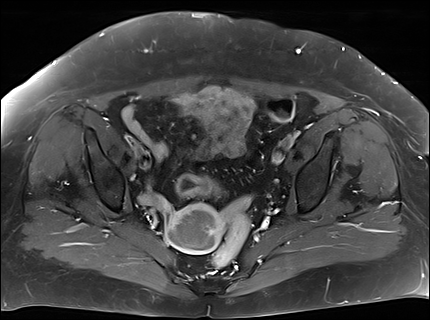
Picture 1: Axial slice of a post-contrast fat-suppressed T1-weighted MRI.
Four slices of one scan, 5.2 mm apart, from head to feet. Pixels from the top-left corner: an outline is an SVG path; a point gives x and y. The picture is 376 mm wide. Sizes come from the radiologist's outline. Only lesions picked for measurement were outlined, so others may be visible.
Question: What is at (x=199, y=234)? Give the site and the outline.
Answer: Endometrial mass, 4.3 cm in long axis; outline M195 209H204L210 212L215 222L213 244L202 250L182 247L174 243L168 235L169 228L178 223L185 214Z.
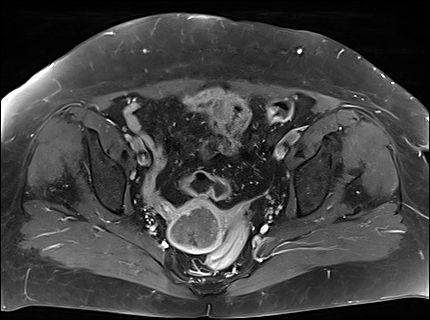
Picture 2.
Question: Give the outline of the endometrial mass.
Answer: Outline M202 206L208 208L215 214L218 224V233L215 240L209 246L198 248L192 244L178 242L172 237L171 229L174 222L184 213Z, 4.3 × 3.5 cm.
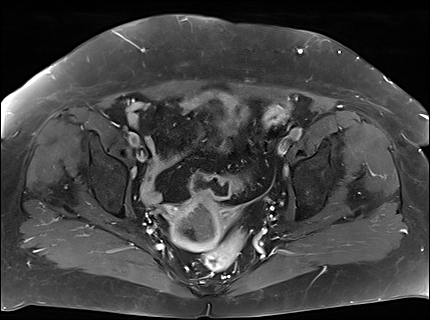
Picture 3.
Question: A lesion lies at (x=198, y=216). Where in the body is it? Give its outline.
Answer: Endometrial mass, 3.6 × 3.3 cm; outline M201 202L203 203L210 214L213 227V236L205 241L194 242L179 234L177 228L181 217L192 210L197 203Z.
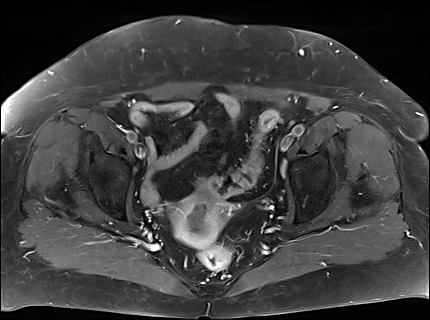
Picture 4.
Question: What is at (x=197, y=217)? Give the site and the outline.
Answer: Edge of the endometrial mass, 2.9 × 1.6 cm; outline M202 202L206 205L207 210L201 229L198 232H191L188 230L186 215L193 205Z.
Pathology of the endometrial mass: endometrioid endometrial carcinoma.